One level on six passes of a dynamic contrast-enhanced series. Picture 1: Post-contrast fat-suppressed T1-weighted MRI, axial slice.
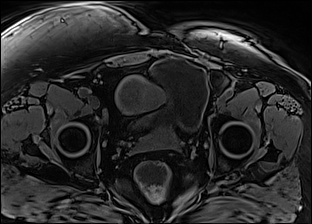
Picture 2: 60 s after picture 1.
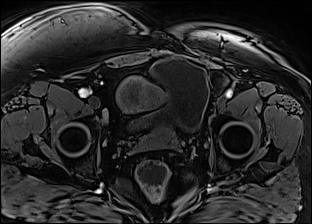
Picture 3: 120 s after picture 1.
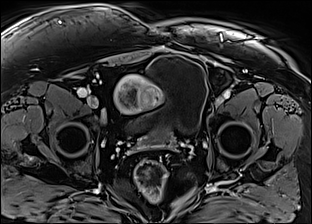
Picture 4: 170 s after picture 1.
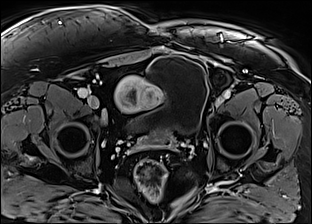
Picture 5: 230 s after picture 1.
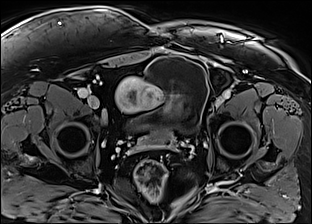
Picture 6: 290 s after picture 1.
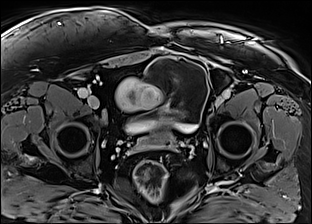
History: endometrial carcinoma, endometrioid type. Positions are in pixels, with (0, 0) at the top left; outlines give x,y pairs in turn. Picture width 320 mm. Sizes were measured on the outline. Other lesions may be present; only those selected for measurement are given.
FINDINGS:
1. Pelvic lymph node: 1.8 × 0.8 cm; outline (104,108,106,109,107,113,107,123,105,125,102,125,100,122,101,111).
2. The picture shows the outer part of the uterus (part 1 of 2), 5.1 × 3.8 cm; outline (129,76,134,76,160,88,163,93,163,99,161,104,149,109,125,112,118,108,114,99,114,94,120,81).
3. The picture shows the outer part of the uterus (part 2 of 2), 5.5 cm in long axis; outline (157,130,172,132,178,152,152,149,125,153,140,137).